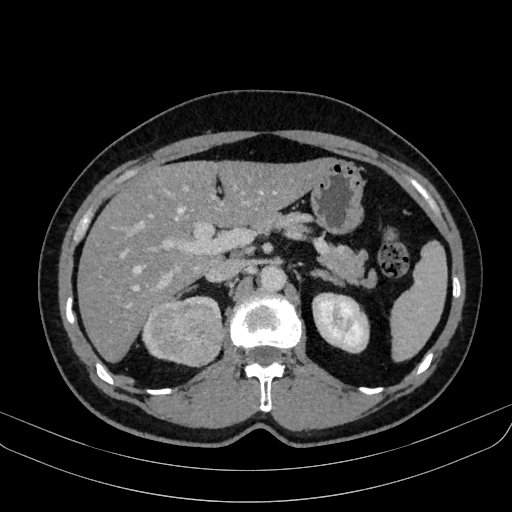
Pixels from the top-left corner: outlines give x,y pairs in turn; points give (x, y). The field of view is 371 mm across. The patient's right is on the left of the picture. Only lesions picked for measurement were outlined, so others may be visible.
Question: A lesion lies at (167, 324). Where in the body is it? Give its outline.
Answer: Outer part of the mass in the right kidney, 17 mm in long axis; outline (177,307,178,309,177,313,170,326,166,327,165,321,168,312,171,309).
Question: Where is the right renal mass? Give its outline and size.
Answer: Outline (203,307,217,314,221,323,222,340,217,354,211,361,192,366,178,359,173,346,172,325,175,317,182,311), 44 × 39 mm.
Tissue diagnosis of the right renal mass: renal cell carcinoma of the clear cell type.
Venous-phase CT, axial slice, soft-tissue window.